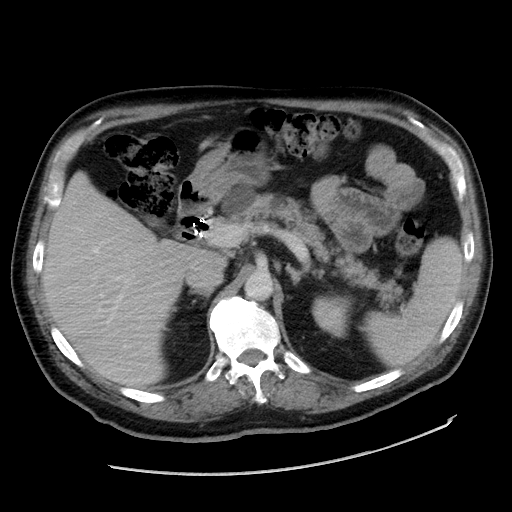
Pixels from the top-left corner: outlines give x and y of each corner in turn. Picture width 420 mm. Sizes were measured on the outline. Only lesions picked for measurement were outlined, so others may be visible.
FINDINGS: A pancreatic mass is seen (32 mm in long axis, mean 10 HU); <outline>244 184 250 184 254 188 256 197 254 202 248 206 236 212 226 212 222 211 223 200 227 192 233 188</outline>.
Axial slice of a contrast-enhanced CT, soft-tissue window (W 350, L 50).